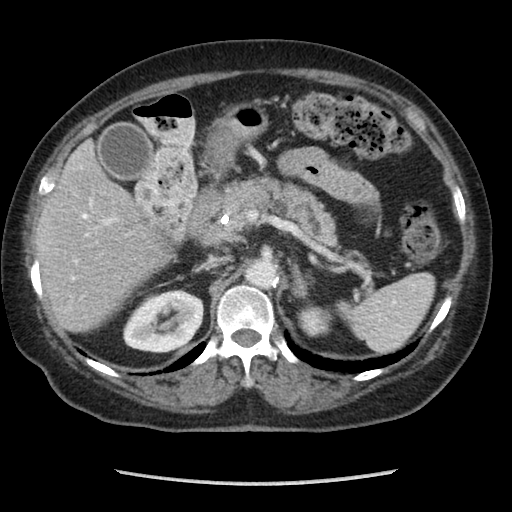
Picture 1: Axial slice of a contrast-enhanced CT, soft-tissue window (W 400, L 40).
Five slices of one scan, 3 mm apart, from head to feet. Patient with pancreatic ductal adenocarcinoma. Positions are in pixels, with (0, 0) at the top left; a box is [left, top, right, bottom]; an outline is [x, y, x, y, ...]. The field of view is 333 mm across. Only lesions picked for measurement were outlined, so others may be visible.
The picture shows a perihepatic lymph node (no. 1), 18 × 12 mm; outline [211, 227, 220, 227, 224, 233, 224, 239, 222, 242, 212, 246, 203, 245, 200, 243, 199, 236, 201, 233]. The picture shows the edge of the perihepatic lymph node (no. 2), 9 × 5 mm; box [235, 235, 247, 244]. The region outlined as the pancreatic duct is seen (47 × 14 mm); outline [271, 188, 288, 198, 309, 202, 318, 216, 323, 234, 314, 236, 304, 218, 299, 215, 283, 217, 265, 203, 264, 192].
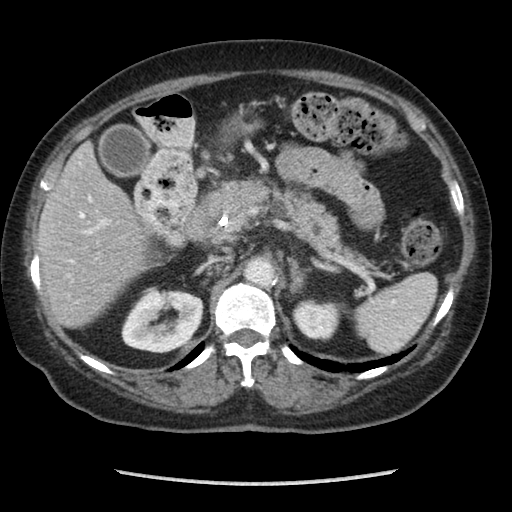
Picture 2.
The picture shows the region outlined as the pancreatic duct (part 1 of 2), 16 mm in long axis; outline [272, 199, 283, 200, 289, 212, 289, 215, 277, 216, 272, 214, 268, 207, 269, 201]. The picture shows the region outlined as the pancreatic duct (part 2 of 2), 16 × 10 mm; outline [307, 216, 315, 216, 320, 220, 323, 230, 319, 236, 312, 236, 308, 233, 306, 225].
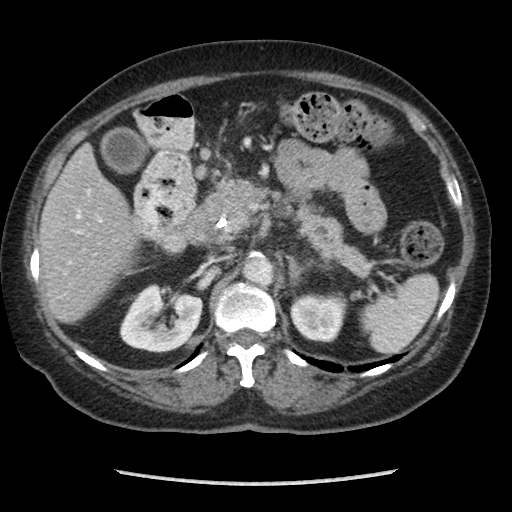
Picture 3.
The picture shows the region outlined as the pancreatic duct (part 1 of 2), 15 × 11 mm; outline [277, 201, 288, 202, 293, 207, 293, 215, 288, 218, 282, 218, 274, 215, 272, 210, 273, 203]. Region outlined as the pancreatic duct (part 2 of 2): 16 × 10 mm; outline [320, 223, 326, 224, 332, 234, 332, 242, 324, 243, 317, 239, 313, 232, 314, 225].
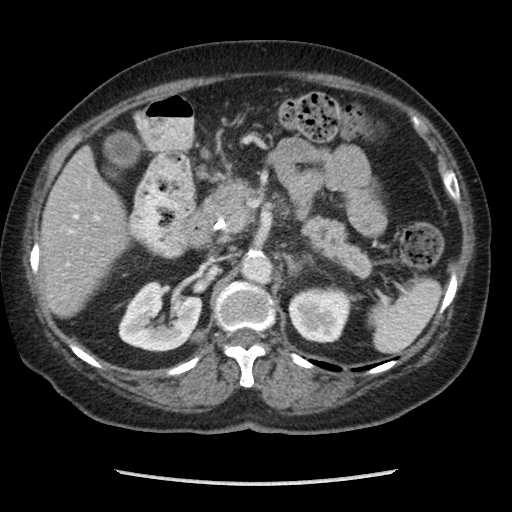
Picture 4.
Edge of the region outlined as the pancreatic duct (part 1 of 3): 8 × 8 mm; box [278, 203, 289, 214]. The picture shows the edge of the region outlined as the pancreatic duct (part 2 of 3), 10 × 8 mm; outline [319, 225, 325, 226, 327, 228, 328, 233, 325, 239, 320, 239, 317, 235, 316, 230]. The picture shows the edge of the region outlined as the pancreatic duct (part 3 of 3), 8 × 7 mm; box [330, 237, 341, 248].
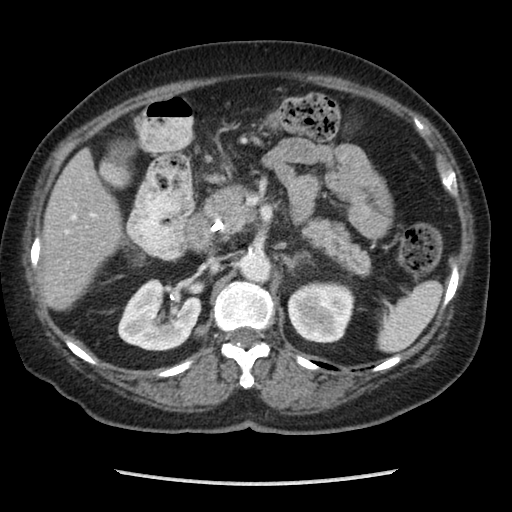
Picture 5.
The outer part of the region outlined as the pancreatic duct is seen (13 × 8 mm); outline [336, 237, 340, 239, 346, 249, 343, 254, 338, 254, 332, 251, 330, 241, 331, 238].